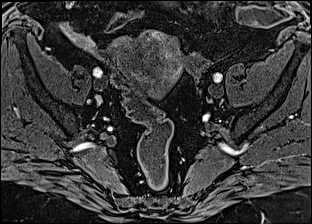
Picture 1: Post-contrast fat-suppressed T1-weighted MRI, axial slice.
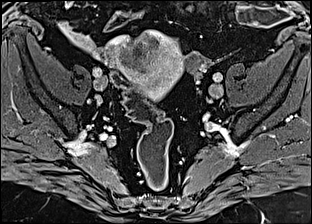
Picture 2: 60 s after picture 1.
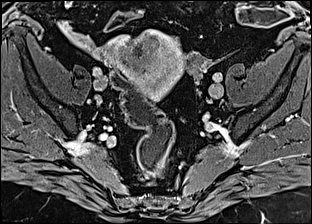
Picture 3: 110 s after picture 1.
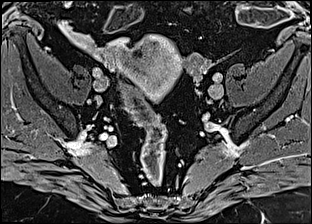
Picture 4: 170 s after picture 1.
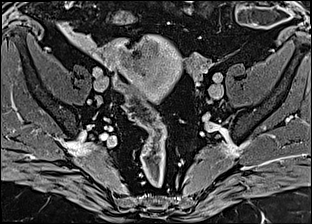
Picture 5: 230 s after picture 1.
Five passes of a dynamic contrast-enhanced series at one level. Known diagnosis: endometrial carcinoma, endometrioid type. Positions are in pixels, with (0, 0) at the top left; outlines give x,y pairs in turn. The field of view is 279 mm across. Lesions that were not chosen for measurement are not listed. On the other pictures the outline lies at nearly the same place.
- Uterus: 6.5 × 5.2 cm; outline (146,35,162,37,173,44,181,59,181,70,171,92,159,103,152,103,115,68,112,60,114,46,120,44,131,48)
Signal of the uterus, relative to picture 1: 1.7× on picture 2, 1.7× on picture 3, 1.7× on picture 4 and 1.7× on picture 5.